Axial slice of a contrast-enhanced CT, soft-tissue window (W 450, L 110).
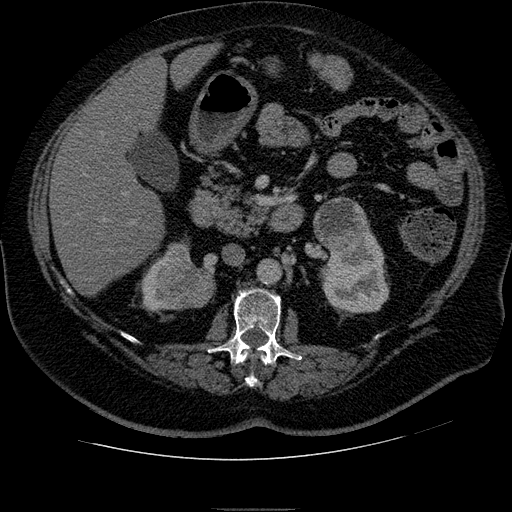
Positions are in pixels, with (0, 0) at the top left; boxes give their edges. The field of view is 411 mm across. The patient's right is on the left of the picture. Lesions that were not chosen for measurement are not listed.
Mass in the right kidney: 4.7 cm in long axis; box (left=160, top=260, right=215, bottom=309).
The mass in the right kidney proved to be clear cell RCC.